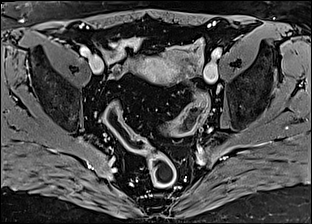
TECHNIQUE: Post-contrast fat-suppressed T1-weighted MRI, axial slice.
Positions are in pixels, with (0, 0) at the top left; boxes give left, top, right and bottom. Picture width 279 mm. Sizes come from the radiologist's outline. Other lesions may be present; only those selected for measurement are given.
FINDINGS: The picture shows the uterus, 4.5 × 2.7 cm; <box>136 52 183 84</box>.